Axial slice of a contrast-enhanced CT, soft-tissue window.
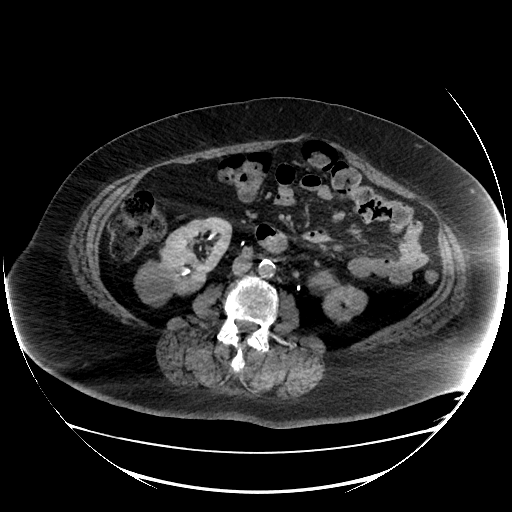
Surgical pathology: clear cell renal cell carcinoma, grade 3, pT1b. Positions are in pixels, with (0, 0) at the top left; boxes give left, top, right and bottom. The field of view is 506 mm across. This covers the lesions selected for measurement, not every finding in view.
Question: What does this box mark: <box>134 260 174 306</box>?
Answer: Mass in the right kidney, 47 × 39 mm.
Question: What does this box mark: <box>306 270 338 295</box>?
Answer: Mass in the left kidney, 32 mm in long axis.